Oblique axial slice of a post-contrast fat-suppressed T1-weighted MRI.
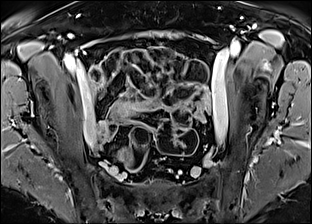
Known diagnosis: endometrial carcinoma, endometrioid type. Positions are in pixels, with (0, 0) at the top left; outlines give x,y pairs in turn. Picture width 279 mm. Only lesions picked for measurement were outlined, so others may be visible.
The outer part of the uterus is seen (23 × 14 mm); outline (117,102,122,102,127,107,136,111,136,113,135,115,132,116,113,117,111,116,111,113,113,106).